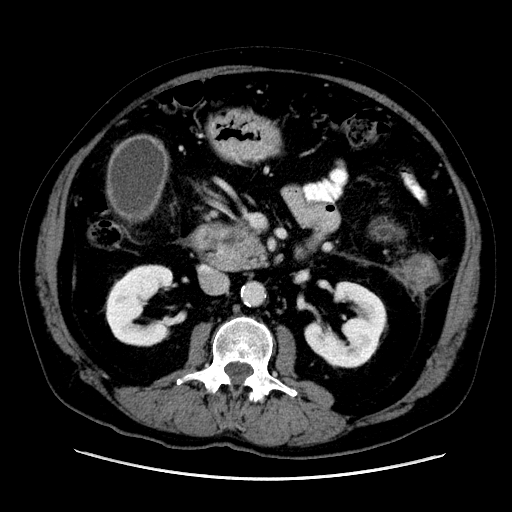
TECHNIQUE: Axial slice of a CT, soft-tissue window (W 300, L 70).
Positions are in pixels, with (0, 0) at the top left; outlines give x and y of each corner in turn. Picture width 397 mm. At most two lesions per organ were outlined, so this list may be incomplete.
FINDINGS: Mass in the head of the pancreas: 33 mm in long axis, about 65 HU; <outline>215 221 233 226 244 221 250 226 244 240 239 242 234 241 231 233 228 232 215 233 210 232 208 227 211 222</outline>.
IMPRESSION: The mass in the head of the pancreas proved to be pancreatic ductal adenocarcinoma.